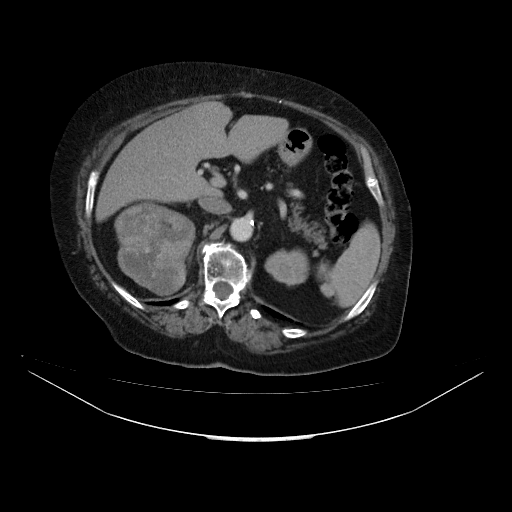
Picture 1: Axial slice of a contrast-enhanced CT, soft-tissue window (W 400, L 50).
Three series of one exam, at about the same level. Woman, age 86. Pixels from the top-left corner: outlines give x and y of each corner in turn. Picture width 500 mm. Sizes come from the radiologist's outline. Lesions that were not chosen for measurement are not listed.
FINDINGS:
1. The outlined region in the right kidney is seen (95 mm in long axis, about 35 HU); <outline>156 203 186 217 194 227 194 239 185 259 185 281 171 293 161 294 148 289 118 266 120 242 115 222 123 209 132 205</outline>.
2. The outer part of the venous tumor thrombus is seen (23 × 14 mm); <outline>205 196 213 198 219 204 220 207 218 212 212 212 202 208 199 205 198 202 199 198</outline>.
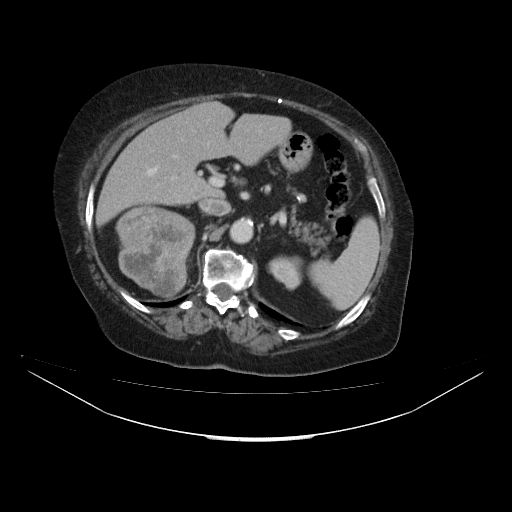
Picture 2: Axial slice of a contrast-enhanced CT (venous phase), soft-tissue window (W 400, L 40).
FINDINGS:
1. The outlined region in the right kidney is seen (94 × 82 mm, mean 55 HU); <outline>142 206 159 207 184 217 193 225 194 236 185 262 185 283 173 295 155 294 120 269 118 257 121 244 116 225 123 214</outline>.
2. The outer part of the venous tumor thrombus is seen (27 × 12 mm); <outline>201 199 210 199 216 204 223 205 223 211 220 213 212 214 203 210 199 205 198 201</outline>.
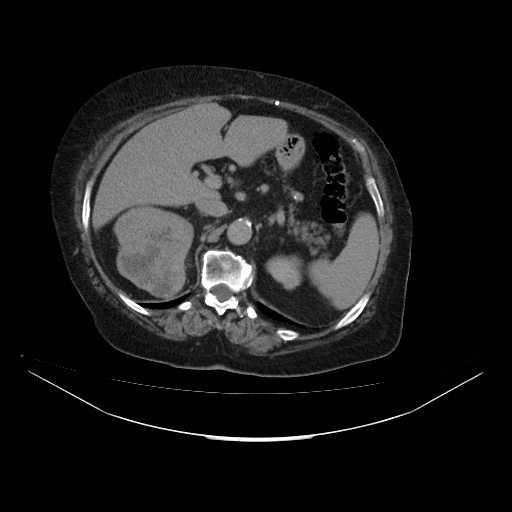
Picture 3: Axial slice of a CT, soft-tissue window (W 400, L 50).
FINDINGS:
1. Outlined region in the right kidney: 94 × 84 mm, about 40 HU; <outline>138 206 148 206 180 215 193 227 193 238 183 265 183 284 171 296 151 293 124 278 117 269 118 243 114 223 119 215</outline>.
2. The outer part of the tumor thrombus in the inferior vena cava is seen (27 mm in long axis); <outline>198 200 205 200 218 203 221 206 221 212 218 215 208 215 197 209 196 202</outline>.
Mean attenuation of the outlined region in the right kidney: 35 HU on picture 1, 55 HU on picture 2 (venous phase) and 40 HU on picture 3.
IMPRESSION: Pathology of the tumor in the right kidney: clear cell RCC.